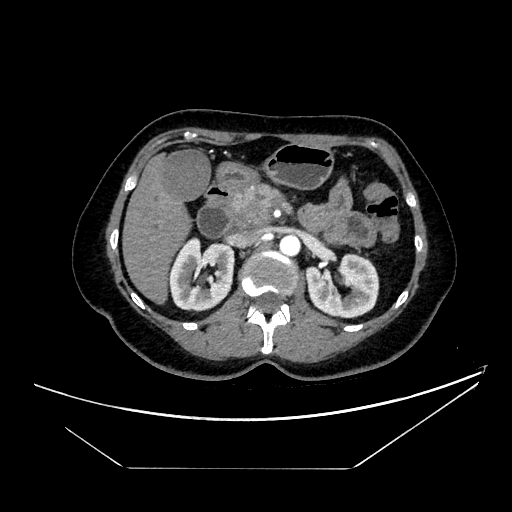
Picture 1: Axial slice of an arterial-phase CT, soft-tissue window.
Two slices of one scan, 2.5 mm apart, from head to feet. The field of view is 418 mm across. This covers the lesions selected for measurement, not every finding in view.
Tumor in the head of the pancreas: 3.9 × 3.0 cm.
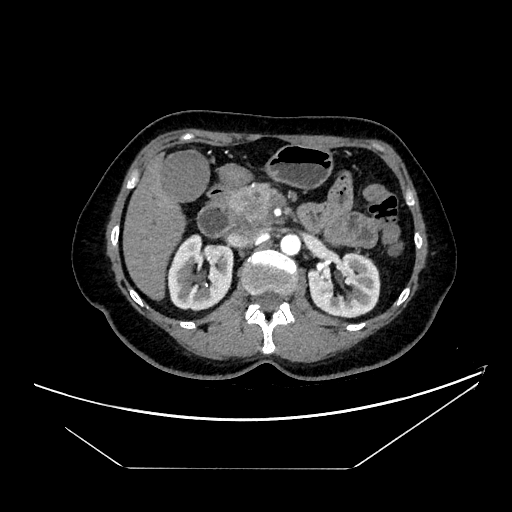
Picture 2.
The picture shows a tumor in the head of the pancreas, 3.6 cm in long axis.
Pathology of the tumor in the head of the pancreas: ductal adenocarcinoma of the pancreas.